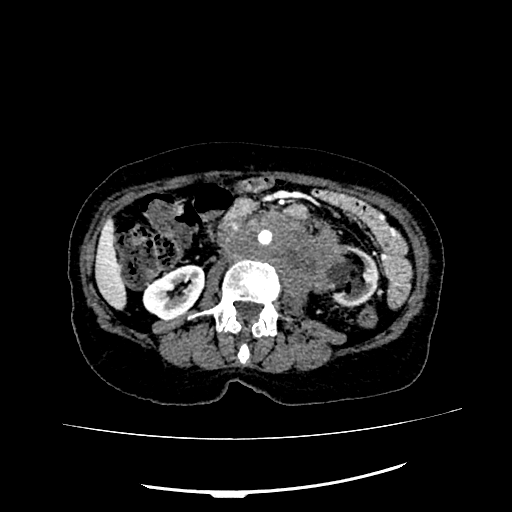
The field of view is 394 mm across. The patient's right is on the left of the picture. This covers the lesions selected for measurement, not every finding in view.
- Retroperitoneal mass: 8.9 × 6.0 cm, averaging 70 HU
Axial slice of a contrast-enhanced CT, soft-tissue window (W 300, L 70).